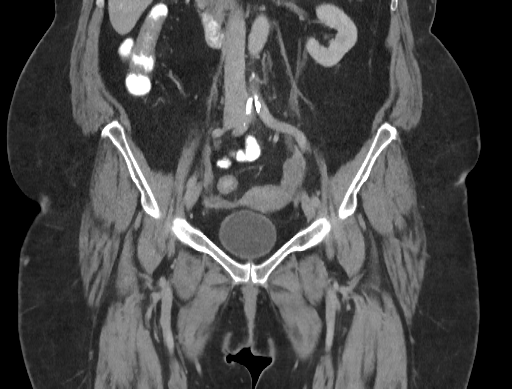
Coronal reformat of a contrast-enhanced CT (venous phase), soft-tissue window (W 400, L 40).
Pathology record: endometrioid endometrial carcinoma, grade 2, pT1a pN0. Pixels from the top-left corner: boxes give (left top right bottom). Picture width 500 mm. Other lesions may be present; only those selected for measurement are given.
The uterus with the tumor inside it is seen (65 × 27 mm); box (230 185 295 213).